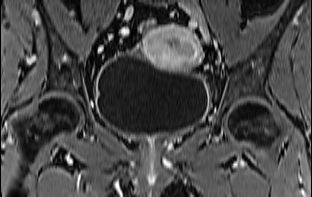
TECHNIQUE: Coronal reformat of a post-contrast fat-suppressed T1-weighted MRI.
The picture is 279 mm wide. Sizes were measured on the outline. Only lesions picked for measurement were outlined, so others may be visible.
FINDINGS: The uterus with the tumor inside it is seen (5.3 × 4.5 cm).